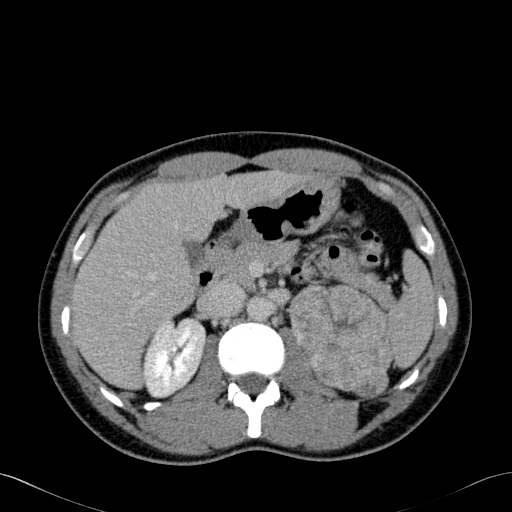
Picture 1: CT, axial slice, soft-tissue window (W 360, L 60).
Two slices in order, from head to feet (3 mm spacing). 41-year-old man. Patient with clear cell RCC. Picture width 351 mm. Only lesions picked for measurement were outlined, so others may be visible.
FINDINGS: Mass in the left kidney: 89 mm in long axis, mean 85 HU.
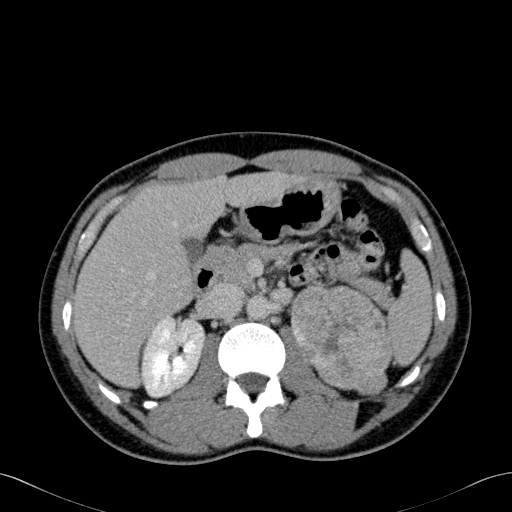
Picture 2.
FINDINGS: Mass in the left kidney: 88 × 61 mm, about 85 HU.